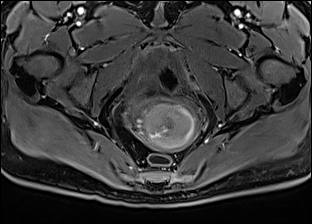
Picture 1: Oblique axial slice of a post-contrast fat-suppressed T1-weighted MRI.
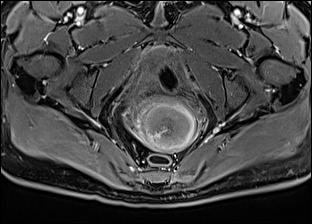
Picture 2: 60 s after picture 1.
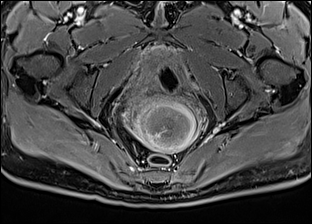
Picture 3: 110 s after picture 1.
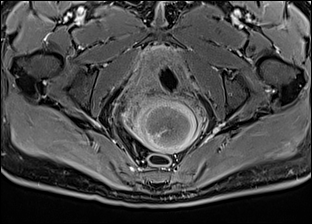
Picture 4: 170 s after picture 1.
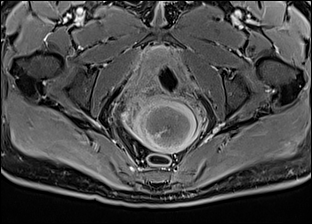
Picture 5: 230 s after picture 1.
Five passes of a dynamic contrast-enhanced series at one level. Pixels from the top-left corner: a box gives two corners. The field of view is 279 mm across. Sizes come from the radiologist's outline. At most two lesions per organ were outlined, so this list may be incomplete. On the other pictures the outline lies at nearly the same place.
FINDINGS: The uterus with the tumor inside it is seen (5.5 × 4.7 cm); box x1=135 y1=100 x2=195 y2=151.
IMPRESSION: The tumor in the uterus proved to be endometrial carcinoma, endometrioid type.